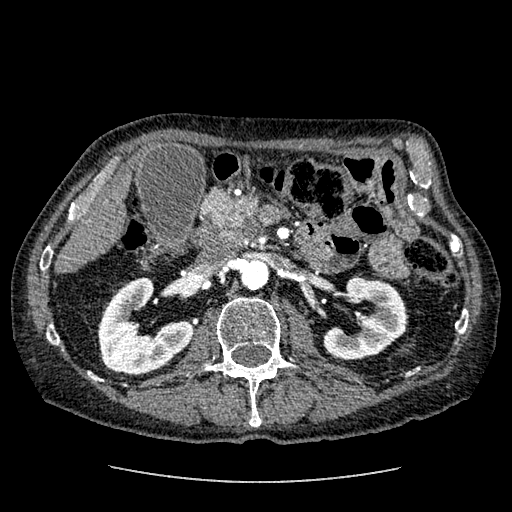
Picture 1: Axial slice of a contrast-enhanced CT (arterial phase), soft-tissue window (W 350, L 50).
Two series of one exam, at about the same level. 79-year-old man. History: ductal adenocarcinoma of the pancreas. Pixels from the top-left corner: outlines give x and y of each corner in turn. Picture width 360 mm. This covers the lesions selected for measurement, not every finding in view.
Selected for measurement:
- Mass in the head of the pancreas: 41 mm in long axis, mean 85 HU; <outline>232 200 246 205 250 219 248 235 242 245 231 247 199 239 198 228 203 216 211 207</outline>
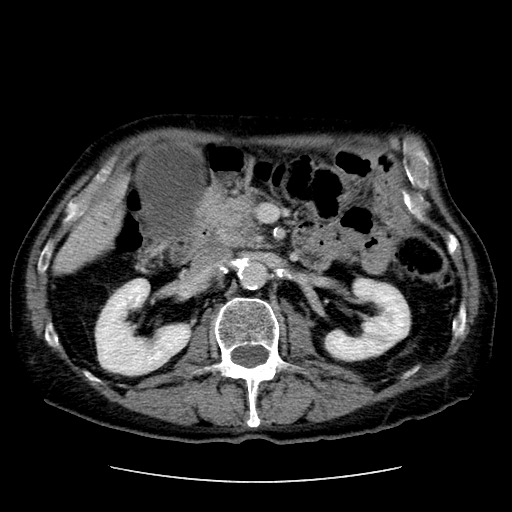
Picture 2: Axial slice of a contrast-enhanced CT (venous phase), soft-tissue window (W 300, L 70).
- Mass in the head of the pancreas: 37 × 33 mm, averaging 85 HU; <outline>229 199 242 199 251 204 254 212 254 237 250 243 240 245 231 244 215 236 210 227 209 219 211 210 217 203</outline>
The mass in the head of the pancreas measures 85 HU on picture 1 (arterial phase) and 85 HU on picture 2 (venous phase).